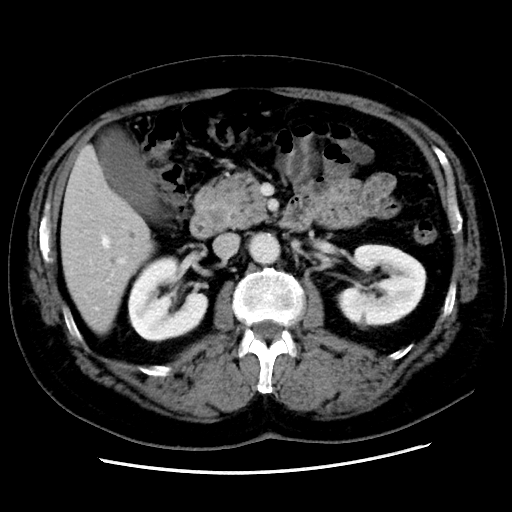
Picture 1: Contrast-enhanced CT, axial slice, soft-tissue window (W 300, L 70).
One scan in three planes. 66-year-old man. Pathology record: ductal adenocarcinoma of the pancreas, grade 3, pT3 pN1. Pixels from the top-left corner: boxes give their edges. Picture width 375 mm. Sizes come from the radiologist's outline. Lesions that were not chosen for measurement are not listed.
- Tumor in the head of the pancreas: 16 × 14 mm; box (left=207, top=207, right=227, bottom=224)
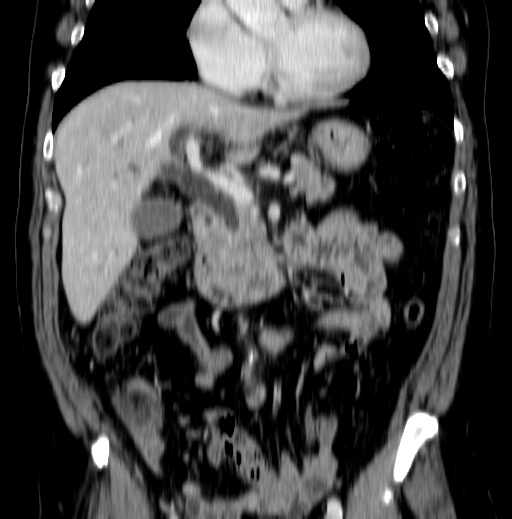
Picture 2: Contrast-enhanced CT, coronal reformat, soft-tissue window.
- Tumor in the head of the pancreas: 17 × 14 mm; box (left=207, top=232, right=227, bottom=248)
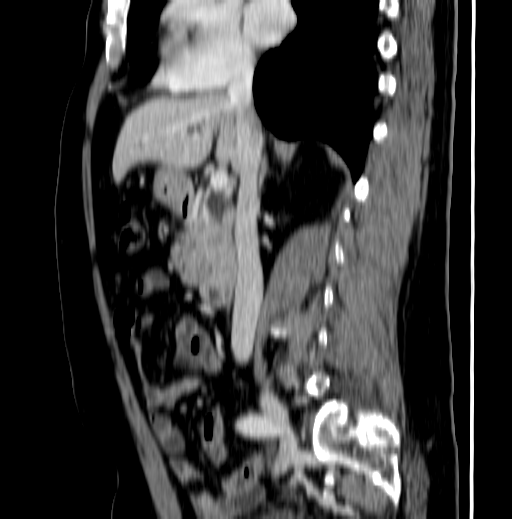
Picture 3: Sagittal reformat of a contrast-enhanced CT, soft-tissue window.
- Tumor in the head of the pancreas: 14 mm in long axis; box (left=207, top=232, right=224, bottom=248)
In three dimensions the tumor in the head of the pancreas is 16 × 14 × 12 mm (long axis, short axis, height), with a volume near 1.4 mL.